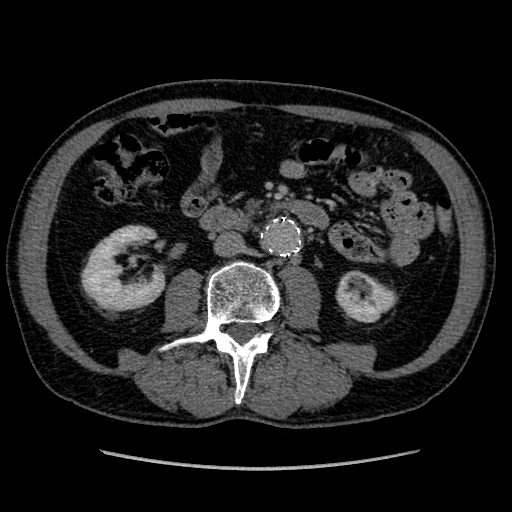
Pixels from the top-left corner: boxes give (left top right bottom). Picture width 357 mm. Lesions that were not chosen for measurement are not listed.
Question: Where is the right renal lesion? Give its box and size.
Answer: Box (109 312 118 320), 7 mm in long axis.
Axial slice of a CT, soft-tissue window.